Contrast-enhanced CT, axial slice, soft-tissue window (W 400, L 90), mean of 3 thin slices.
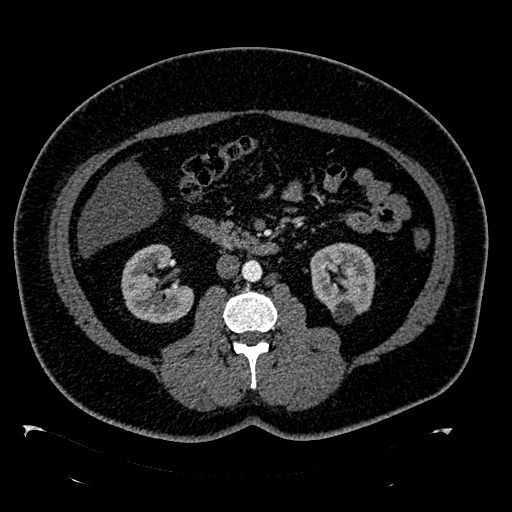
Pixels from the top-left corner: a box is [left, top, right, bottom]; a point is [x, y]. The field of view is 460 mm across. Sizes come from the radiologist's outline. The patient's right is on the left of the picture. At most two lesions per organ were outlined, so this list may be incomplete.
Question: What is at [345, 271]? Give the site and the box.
Answer: Edge of the mass in the left kidney, 13 × 10 mm; box [343, 265, 353, 277].